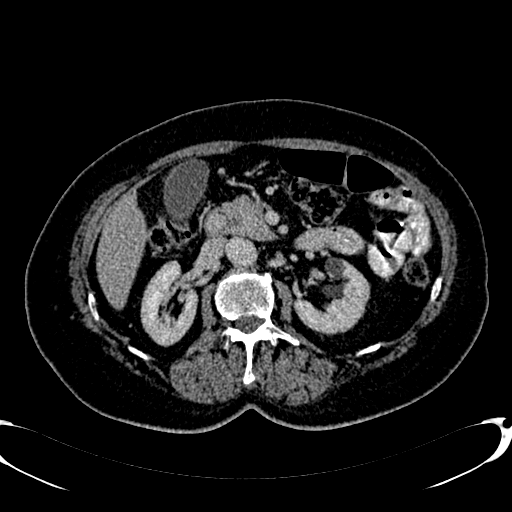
Picture 1: Axial slice of a contrast-enhanced CT, soft-tissue window (W 300, L 70).
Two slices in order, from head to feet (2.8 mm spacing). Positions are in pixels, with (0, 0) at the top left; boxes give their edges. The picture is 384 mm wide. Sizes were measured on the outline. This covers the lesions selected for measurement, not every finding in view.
The picture shows a pancreatic head mass, 2.2 × 1.6 cm, mean 80 HU; box (left=235, top=197, right=262, bottom=218).
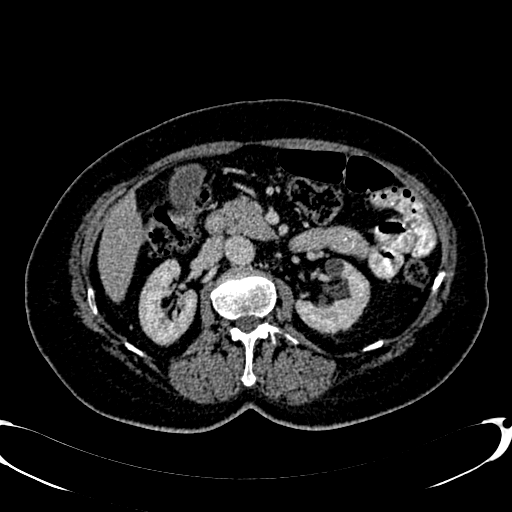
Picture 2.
Outer part of the pancreatic head mass: 1.7 × 1.5 cm; box (left=236, top=197, right=256, bottom=216).
The pancreatic head mass proved to be ductal adenocarcinoma of the pancreas.